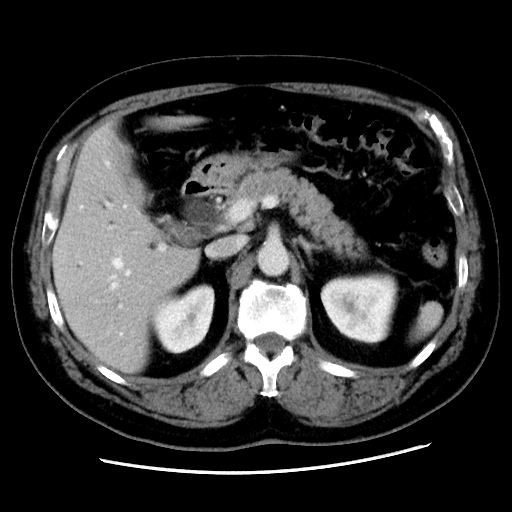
Picture 1: Axial slice of a contrast-enhanced CT, soft-tissue window.
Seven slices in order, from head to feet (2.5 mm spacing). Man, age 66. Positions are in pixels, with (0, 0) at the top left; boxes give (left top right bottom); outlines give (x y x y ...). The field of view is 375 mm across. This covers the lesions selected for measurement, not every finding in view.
Perihepatic lymph node: 14 × 8 mm; outline (252 221 255 225 253 230 239 232 236 227 238 224).
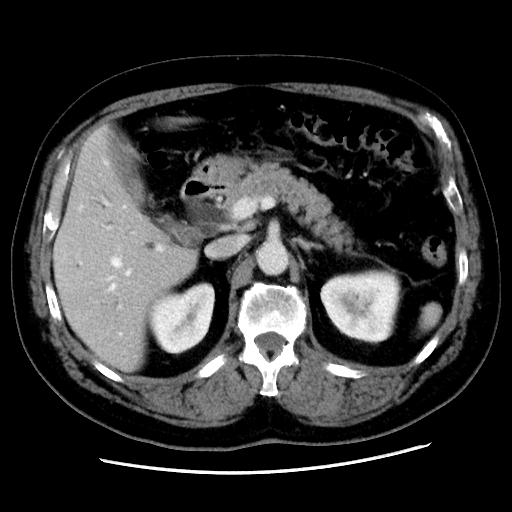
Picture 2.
A perihepatic lymph node is seen (14 × 7 mm); outline (251 221 256 222 258 225 255 229 246 231 240 230 239 227 240 224).
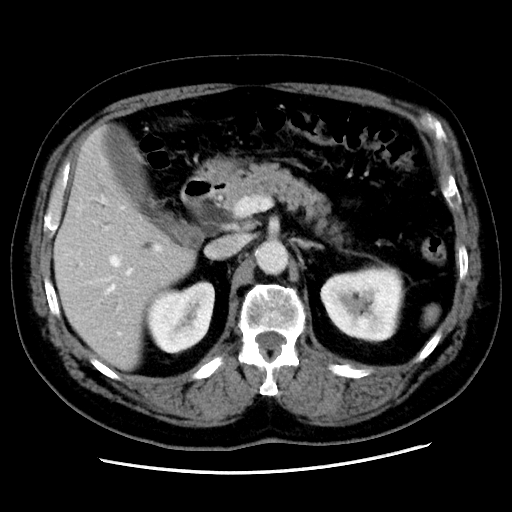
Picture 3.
Perihepatic lymph node: 15 × 6 mm; outline (253 221 256 221 261 224 260 226 249 230 245 230 242 228 242 225 244 223).
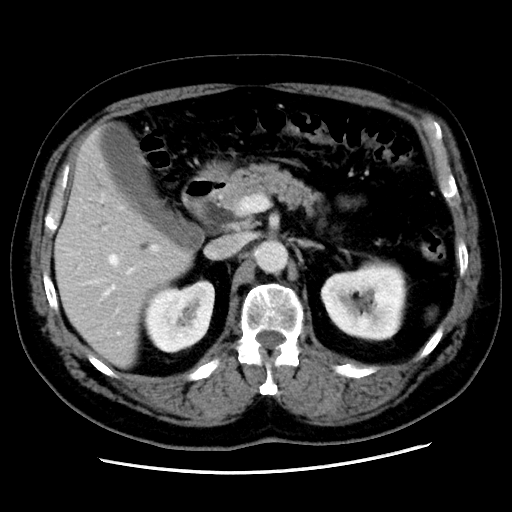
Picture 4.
The picture shows a perihepatic lymph node, 14 × 5 mm; outline (256 221 260 222 261 223 261 225 251 228 245 228 243 227 244 224 252 223).
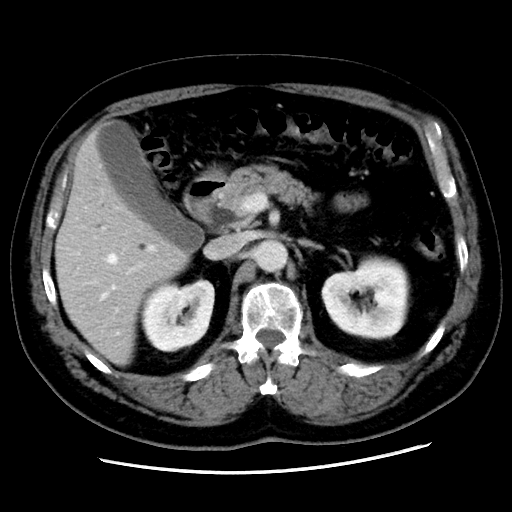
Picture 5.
The edge of the perihepatic lymph node is seen (10 × 4 mm); outline (258 221 262 224 253 227 249 227 250 224).
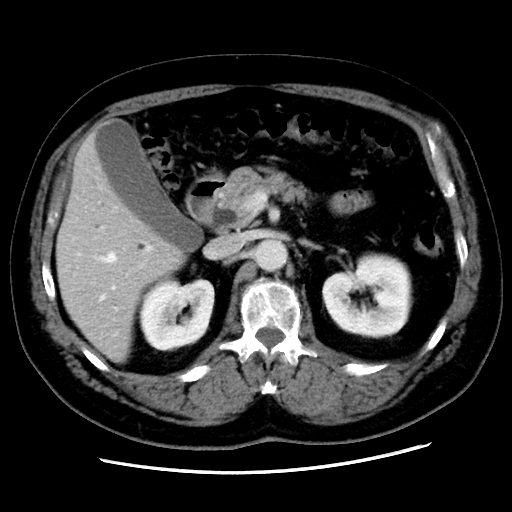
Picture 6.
The outer part of the perihepatic lymph node is seen (10 × 4 mm); outline (257 221 262 222 252 227 249 226 252 223).
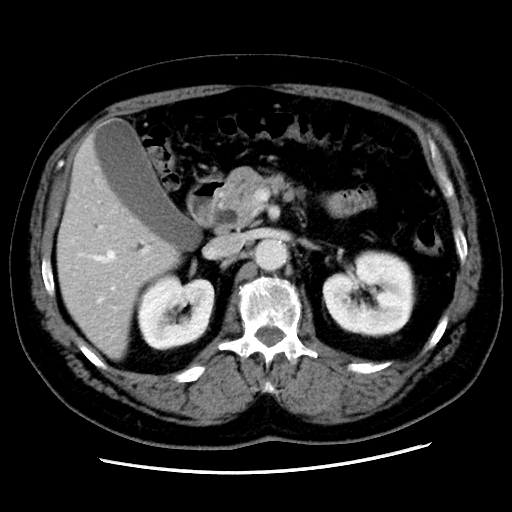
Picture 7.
The picture shows the outer part of the perihepatic lymph node, 10 × 3 mm; box (250 220 262 226).